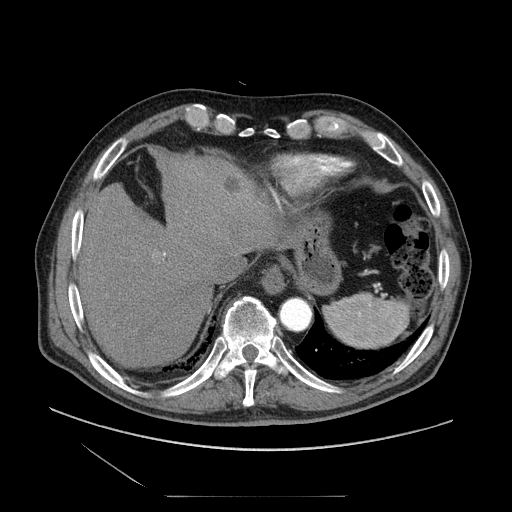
Picture 1: Axial slice of a contrast-enhanced CT (arterial phase), soft-tissue window (W 400, L 50).
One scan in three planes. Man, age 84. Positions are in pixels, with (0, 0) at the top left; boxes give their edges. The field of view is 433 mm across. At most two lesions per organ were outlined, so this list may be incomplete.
Selected for measurement: The picture shows a hepatic lesion, 1.9 cm in long axis, averaging 35 HU; box (left=222, top=174, right=241, bottom=194).
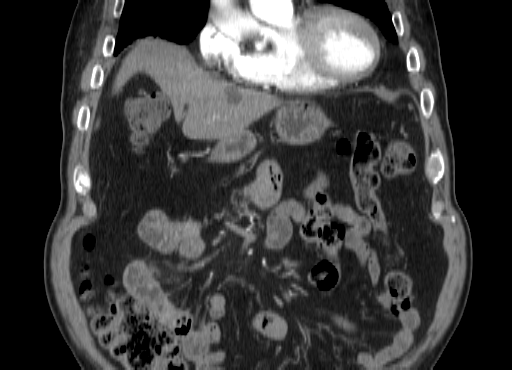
Picture 2: Arterial-phase CT, coronal reformat, soft-tissue window (W 400, L 50).
A hepatic lesion is seen (2.1 × 1.5 cm, averaging 25 HU); box (left=222, top=83, right=242, bottom=106).
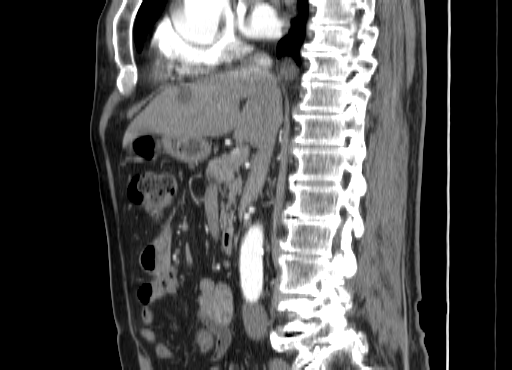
Picture 3: Sagittal reformat of a contrast-enhanced CT (arterial phase), soft-tissue window (W 400, L 50).
The picture shows a hepatic lesion, 2.1 × 1.6 cm, about 25 HU; box (left=174, top=83, right=194, bottom=106). A mediastinal lymph node is seen (1.2 × 0.9 cm, about −20 HU); box (left=282, top=56, right=292, bottom=70).
Over the whole scan the hepatic lesion measures 1.9 × 1.7 × 2.0 cm (long axis, short axis, height), about 2.7 mL.